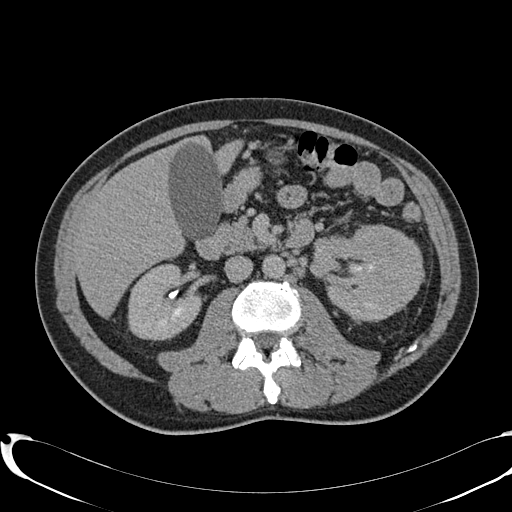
Axial slice of a contrast-enhanced CT (delayed phase), soft-tissue window, mean of 3 thin slices.
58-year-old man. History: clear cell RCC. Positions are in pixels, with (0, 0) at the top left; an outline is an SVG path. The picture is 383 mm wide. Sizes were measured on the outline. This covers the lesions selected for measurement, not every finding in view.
Outlined region in the left kidney: 63 × 53 mm; outline M370 225H383L404 234L416 243L421 253L420 283L415 293L402 302L377 304L363 293L365 264L357 251L355 240L358 231Z.